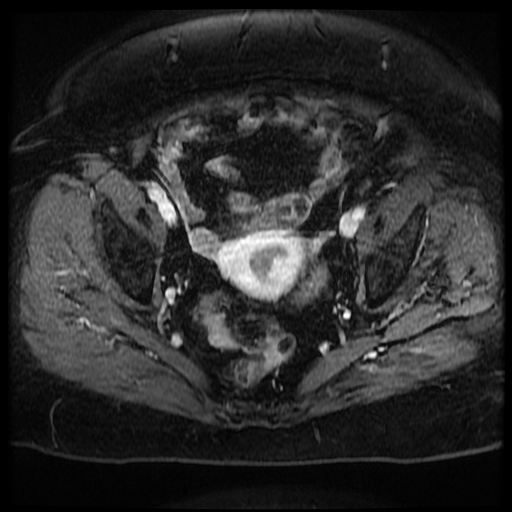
Picture 1: Post-contrast fat-suppressed T1-weighted MRI, axial slice.
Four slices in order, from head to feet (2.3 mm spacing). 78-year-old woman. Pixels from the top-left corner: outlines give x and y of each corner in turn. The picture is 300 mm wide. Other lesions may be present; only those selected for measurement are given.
The outlined region in the uterus is seen (18 × 14 mm); <outline>228 241 243 242 245 250 243 256 232 265 222 265 218 256 220 245</outline>. Endometrial mass: 28 mm in long axis; <outline>268 242 277 242 286 246 288 250 288 257 286 260 274 259 268 274 275 279 276 284 273 288 268 289 264 288 254 276 248 265 248 254 251 249</outline>.
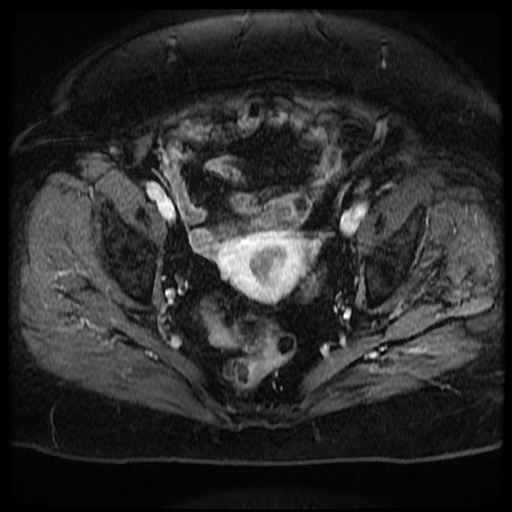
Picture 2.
Outlined region in the uterus: 20 mm in long axis; <outline>235 239 246 241 248 250 242 263 235 268 228 269 222 267 219 261 219 253 222 245</outline>. Endometrial mass: 29 × 23 mm; <outline>270 243 279 243 287 249 288 258 287 263 277 272 278 283 276 288 269 291 260 286 252 276 248 268 247 260 249 254 254 248</outline>.
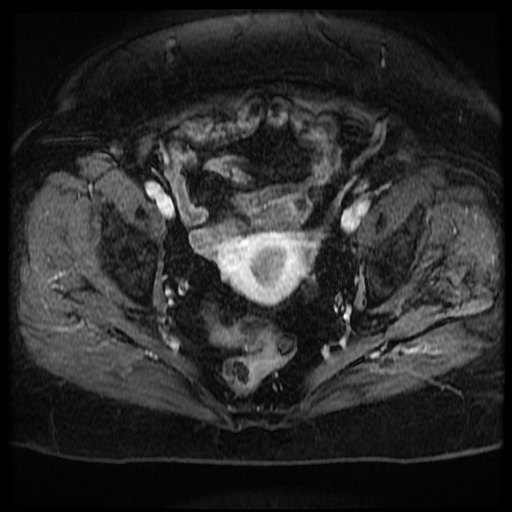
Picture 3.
The outlined region in the uterus is seen (20 mm in long axis); <outline>232 239 239 239 247 243 248 247 248 253 241 265 235 269 230 270 222 267 219 264 218 260 218 251 222 244</outline>. The picture shows an endometrial mass, 30 mm in long axis; <outline>275 244 283 245 288 251 288 260 284 273 276 290 267 293 260 289 252 277 248 268 249 258 252 252 258 248</outline>.
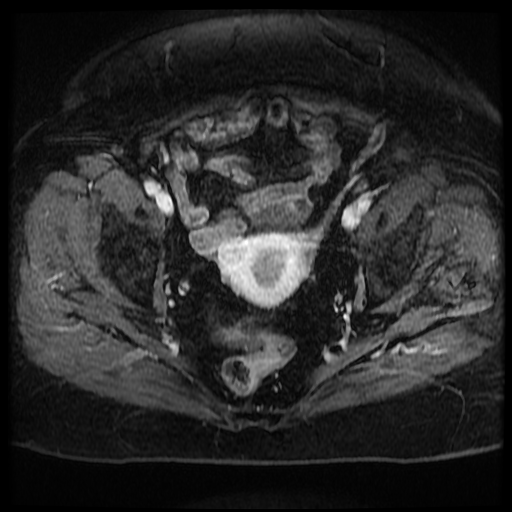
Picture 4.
The outlined region in the uterus is seen (20 × 16 mm); <outline>237 241 247 241 249 246 248 255 247 259 240 266 235 268 229 268 223 266 220 264 218 255 218 250 220 247 225 244</outline>. An endometrial mass is seen (30 × 22 mm); <outline>263 244 278 244 290 248 292 254 277 286 271 291 264 291 257 286 249 265 252 253 257 246</outline>.
Tissue diagnosis of the endometrial mass: endometrioid endometrial carcinoma.